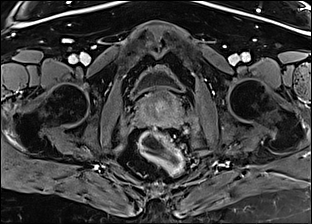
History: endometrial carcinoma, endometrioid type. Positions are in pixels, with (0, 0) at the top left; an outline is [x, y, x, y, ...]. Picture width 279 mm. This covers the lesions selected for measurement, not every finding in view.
The edge of the uterus is seen (37 × 32 mm); outline [156, 92, 167, 92, 172, 94, 176, 99, 178, 105, 178, 113, 175, 119, 168, 124, 158, 125, 149, 124, 141, 121, 139, 117, 139, 108, 141, 101, 145, 96].
Post-contrast fat-suppressed T1-weighted MRI, axial slice.